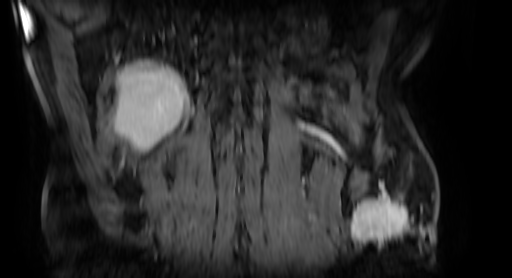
Coronal reformat of a post-contrast fat-suppressed T1-weighted MRI.
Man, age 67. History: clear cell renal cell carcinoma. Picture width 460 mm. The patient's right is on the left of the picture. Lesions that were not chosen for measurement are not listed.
Selected for measurement: A mass in the posterior abdominal wall is seen (54 × 36 mm).